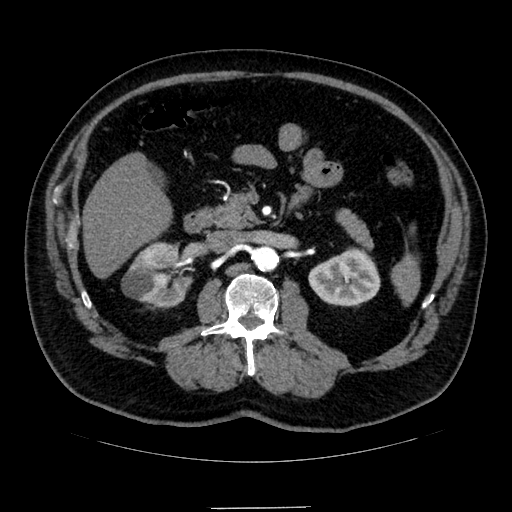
Picture 1: Axial slice of an arterial-phase CT, soft-tissue window.
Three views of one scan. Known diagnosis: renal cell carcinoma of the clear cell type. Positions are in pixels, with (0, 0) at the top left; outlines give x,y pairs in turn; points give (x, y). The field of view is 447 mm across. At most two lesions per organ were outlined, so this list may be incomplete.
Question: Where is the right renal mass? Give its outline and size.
Answer: Outline (134,269,145,269,149,270,152,275,152,289,139,297,131,297,125,294,121,286,123,275), 3.0 × 2.5 cm.
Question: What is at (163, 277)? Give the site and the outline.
Answer: Edge of the region outlined for the tumor in the right kidney; outline (156,273,162,273,166,276,167,279,165,286,161,287,154,284,154,276).
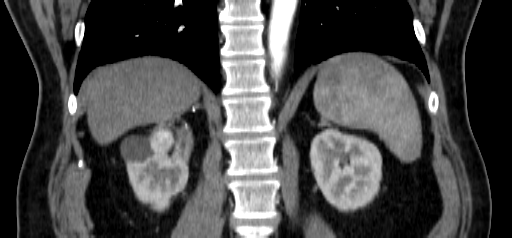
Picture 2: Coronal reformat of an arterial-phase CT, soft-tissue window (W 360, L 60).
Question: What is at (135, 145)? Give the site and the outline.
Answer: Right renal mass, 3.0 cm in long axis; outline (128,135,144,135,147,138,150,150,153,153,144,162,130,162,122,156,120,146,122,141).
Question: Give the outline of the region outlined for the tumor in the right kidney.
Answer: Outline (161,129,167,129,172,135,172,145,164,154,156,157,154,156,155,152,152,148,150,138).
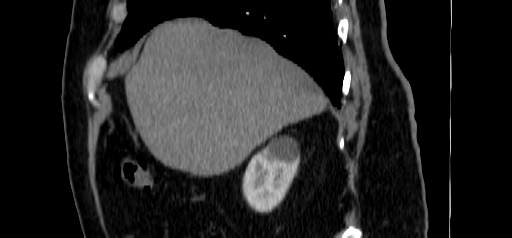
Picture 3: Arterial-phase CT, sagittal reformat, soft-tissue window.
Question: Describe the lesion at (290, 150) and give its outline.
Answer: Right renal mass, 2.8 × 2.5 cm; outline (277,135,288,135,295,141,298,150,293,162,281,162,275,159,269,153,270,141).
Over the whole scan the right renal mass measures 3.0 × 2.6 × 2.5 cm (long axis, short axis, height), about 10 mL.